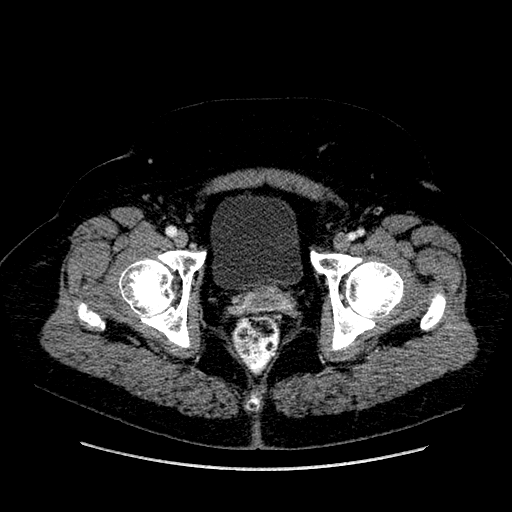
Picture 1: Axial slice of a contrast-enhanced CT, soft-tissue window (W 300, L 70).
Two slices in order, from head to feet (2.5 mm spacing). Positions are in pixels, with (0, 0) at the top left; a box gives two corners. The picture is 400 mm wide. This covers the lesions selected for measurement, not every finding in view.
- Outer part of the region outlined for the mass in the uterus: box x1=243 y1=289 x2=288 y2=310
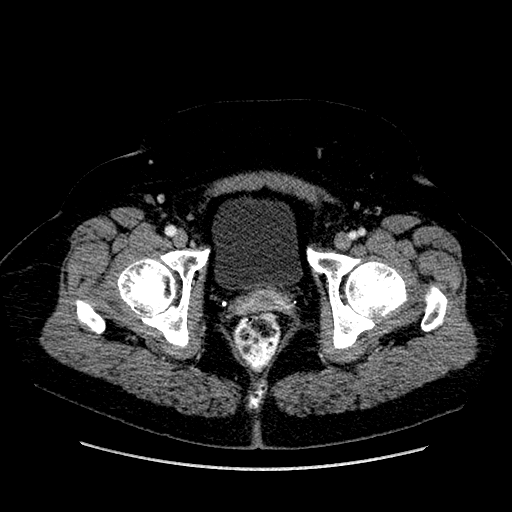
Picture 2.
- Outer part of the region outlined for the mass in the uterus: box x1=243 y1=292 x2=284 y2=309